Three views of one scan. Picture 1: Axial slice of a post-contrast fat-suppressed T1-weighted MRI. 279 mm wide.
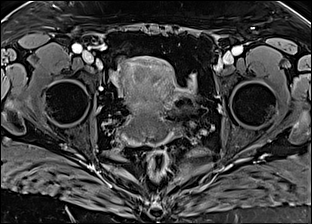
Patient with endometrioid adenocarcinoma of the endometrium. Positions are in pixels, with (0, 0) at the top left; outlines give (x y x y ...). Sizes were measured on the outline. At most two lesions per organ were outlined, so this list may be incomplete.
FINDINGS: The picture shows the tumor-bearing uterus, 81 × 51 mm; outline (127 58 159 58 170 64 173 70 175 91 165 112 170 132 160 142 132 144 124 138 123 130 131 113 116 85 115 77 121 62).
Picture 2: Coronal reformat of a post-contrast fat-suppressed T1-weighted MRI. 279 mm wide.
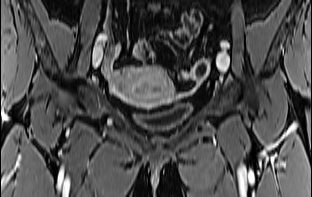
FINDINGS: Tumor-bearing uterus: 59 mm in long axis; outline (141 65 150 65 153 69 166 72 172 81 175 95 180 97 155 109 140 109 126 104 115 95 120 74).
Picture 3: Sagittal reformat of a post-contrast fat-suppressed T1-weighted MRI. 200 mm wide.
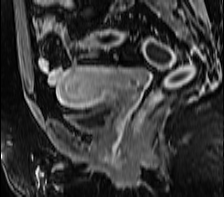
FINDINGS: The tumor-bearing uterus is seen (87 mm in long axis); outline (72 65 144 67 151 72 135 104 121 104 111 100 85 109 70 109 61 105 56 93 58 79).
Whole tumor-bearing uterus: 84 × 51 mm across and 40 mm from top to bottom; volume about 88 mL.